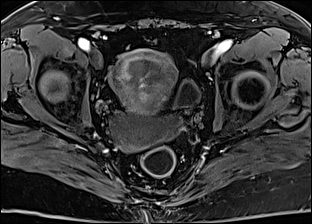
Picture 1: Post-contrast fat-suppressed T1-weighted MRI, axial slice.
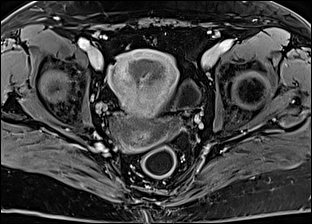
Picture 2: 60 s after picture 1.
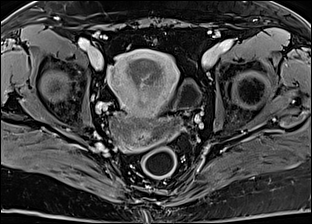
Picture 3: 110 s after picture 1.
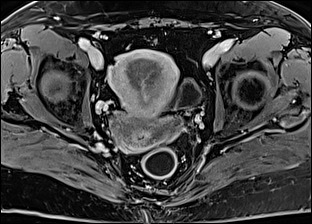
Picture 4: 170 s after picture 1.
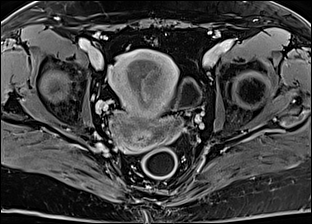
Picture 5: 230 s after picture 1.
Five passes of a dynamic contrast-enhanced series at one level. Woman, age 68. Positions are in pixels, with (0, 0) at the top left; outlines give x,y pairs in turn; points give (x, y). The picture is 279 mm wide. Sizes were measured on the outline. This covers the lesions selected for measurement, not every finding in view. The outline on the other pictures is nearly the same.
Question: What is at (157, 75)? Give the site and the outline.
Answer: Uterus with the tumor inside it, 6.5 × 5.9 cm; outline (139,49,166,54,172,59,178,71,175,89,166,107,155,116,145,119,132,115,111,89,108,78,109,66,115,63,118,54).
Compared with picture 1, the uterus with the tumor inside it has a signal of 1.5× on picture 2, 1.5× on picture 3, 1.4× on picture 4 and 1.4× on picture 5.
Pathology of the tumor in the uterus: endometrioid endometrial carcinoma.